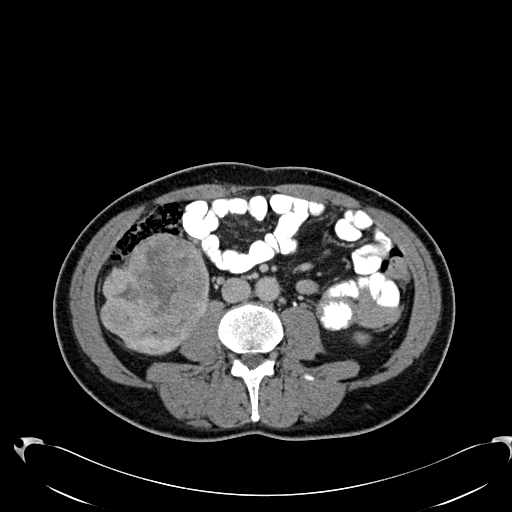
Picture 1: Delayed-phase CT, axial slice, soft-tissue window (W 350, L 50), mean of 3 thin slices.
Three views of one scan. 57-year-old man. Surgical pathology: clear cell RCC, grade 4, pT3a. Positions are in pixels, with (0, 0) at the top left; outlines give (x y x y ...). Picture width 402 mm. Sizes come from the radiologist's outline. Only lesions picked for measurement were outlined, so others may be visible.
FINDINGS:
1. The picture shows the outlined region in the right kidney, outline (117 298 137 306 144 317 145 323 143 330 133 334 123 334 109 330 104 326 101 317 101 311 104 304 110 299).
2. Mass in the right kidney: 77 mm in long axis, about 60 HU; outline (159 236 172 237 190 243 201 261 205 276 204 294 199 308 183 318 175 330 166 333 148 328 143 311 126 297 125 292 129 265 133 253 147 240).
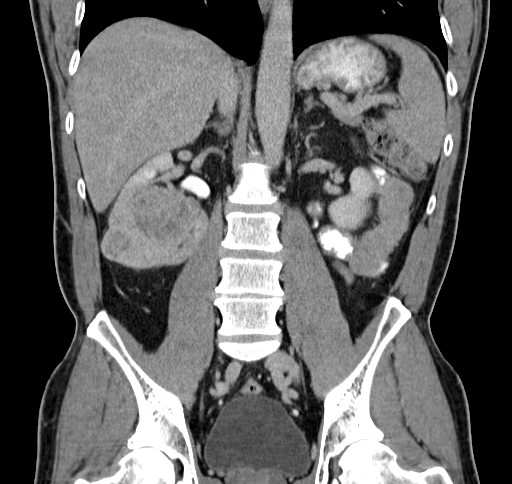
Picture 2: Delayed-phase CT, coronal reformat, soft-tissue window (W 350, L 50).
FINDINGS:
1. Outlined region in the right kidney: outline (114 225 131 229 145 239 142 249 131 258 120 261 107 259 100 246 108 229).
2. The picture shows a mass in the right kidney, 71 × 55 mm, mean 70 HU; outline (149 186 171 187 181 191 203 210 206 218 194 223 185 240 178 246 182 252 139 255 145 246 146 238 133 229 116 223 118 210 132 198 135 190).
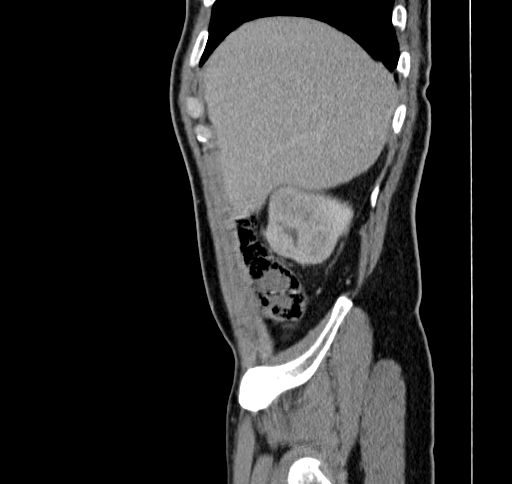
Picture 3: Delayed-phase CT, sagittal reformat, soft-tissue window (W 350, L 50).
FINDINGS:
1. The picture shows the edge of the mass in the right kidney, 47 × 34 mm; outline (284 187 302 192 317 204 322 224 307 229 300 235 288 236 284 232 292 228 272 218 268 212 273 190).
2. The outlined region in the right kidney is seen; outline (318 225 330 225 333 229 334 234 333 249 325 260 321 261 310 261 305 259 299 246 299 237 309 229).